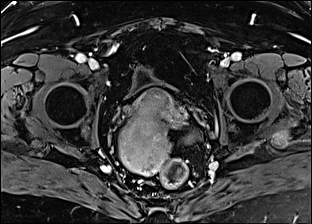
Picture 1: Axial slice of a post-contrast fat-suppressed T1-weighted MRI.
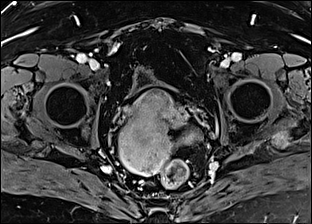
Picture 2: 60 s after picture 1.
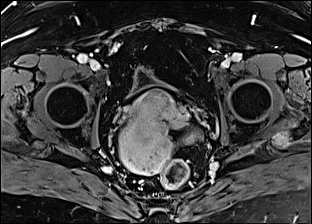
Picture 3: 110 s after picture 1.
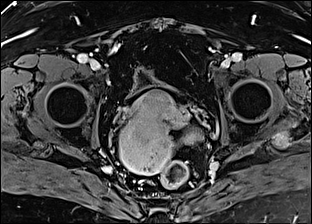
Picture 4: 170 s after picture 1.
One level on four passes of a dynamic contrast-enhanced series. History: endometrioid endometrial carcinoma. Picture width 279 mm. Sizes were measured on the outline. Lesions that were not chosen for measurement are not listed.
Uterus (wall and tumor together): 7.8 × 5.1 cm.